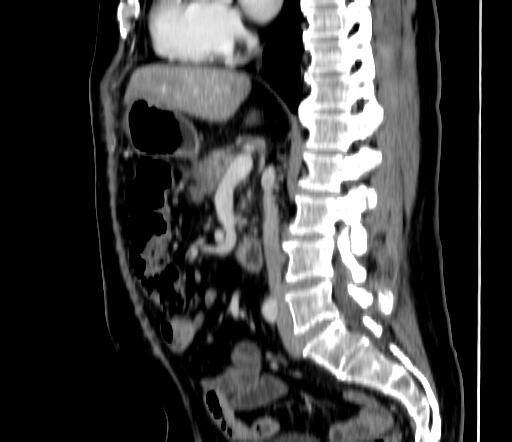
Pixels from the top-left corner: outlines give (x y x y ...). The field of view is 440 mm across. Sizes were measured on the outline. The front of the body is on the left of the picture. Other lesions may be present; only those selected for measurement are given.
Measured lesion: The picture shows a peripancreatic lymph node, 27 × 7 mm; outline (262 142 265 143 264 147 258 150 264 152 265 158 264 167 260 173 258 171 259 155 257 149 259 143).
Sagittal reformat of a venous-phase CT, soft-tissue window.